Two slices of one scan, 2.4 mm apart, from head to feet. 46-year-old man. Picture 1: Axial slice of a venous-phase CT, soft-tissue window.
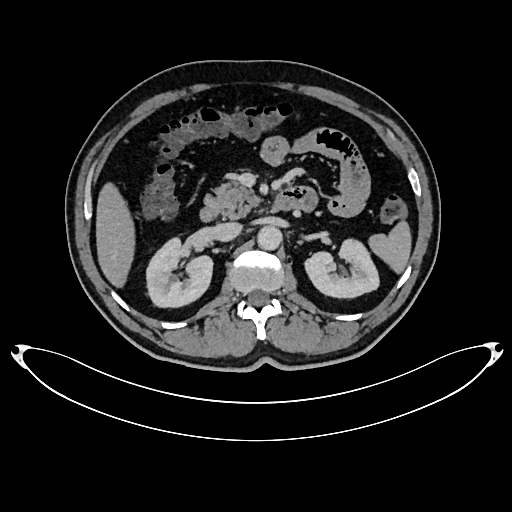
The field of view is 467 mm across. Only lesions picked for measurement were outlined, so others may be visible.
The picture shows a right renal mass, 22 × 17 mm.
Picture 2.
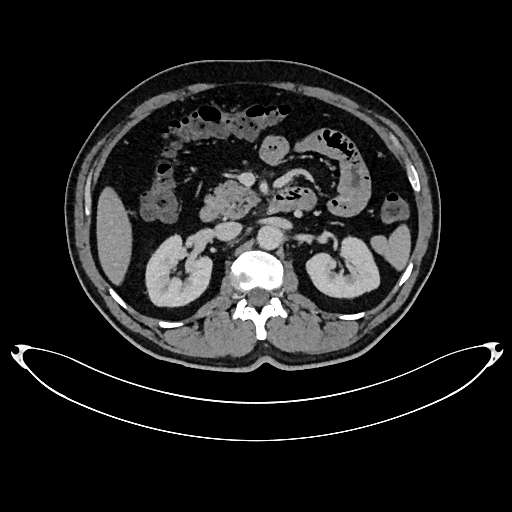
The picture shows the edge of the right renal mass, 13 × 12 mm.
The right renal mass proved to be renal cell carcinoma of the clear cell type.